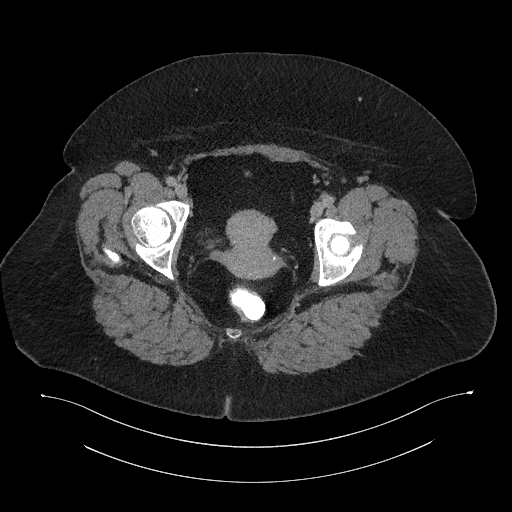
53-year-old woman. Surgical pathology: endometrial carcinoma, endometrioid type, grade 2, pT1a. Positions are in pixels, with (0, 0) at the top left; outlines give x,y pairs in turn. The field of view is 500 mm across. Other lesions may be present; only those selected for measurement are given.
FINDINGS: The picture shows the tumor-bearing uterus, 70 mm in long axis; outline (249,209,274,219,276,229,268,245,283,262,274,274,258,279,235,274,220,260,233,245,226,235,226,222,231,216).
Venous-phase CT, axial slice, soft-tissue window.